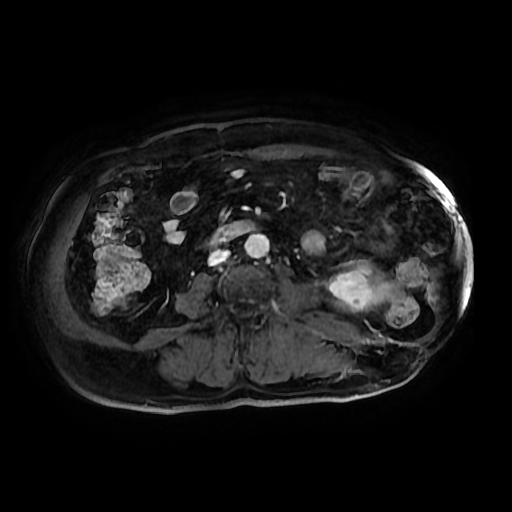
Picture 1: Axial slice of a post-contrast fat-suppressed T1-weighted MRI.
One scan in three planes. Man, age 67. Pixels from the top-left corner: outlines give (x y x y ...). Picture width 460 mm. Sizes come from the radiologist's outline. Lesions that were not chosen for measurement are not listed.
FINDINGS: Left renal mass: 39 mm in long axis; outline (357 271 364 275 371 290 371 295 362 308 355 308 331 293 329 286 339 275).
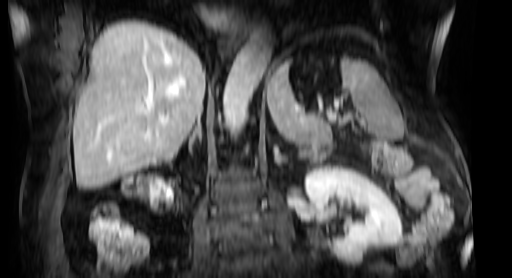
Picture 2: Post-contrast fat-suppressed T1-weighted MRI, coronal reformat.
FINDINGS: A left renal mass is seen (39 × 31 mm); outline (349 225 357 225 366 239 367 246 362 254 360 266 347 266 334 255 332 239 343 238 347 234).
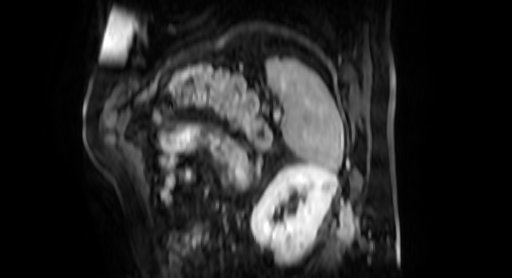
Picture 3: Post-contrast fat-suppressed T1-weighted MRI, sagittal reformat.
FINDINGS:
1. The picture shows a left renal mass, 39 × 33 mm; outline (277 225 283 225 283 232 287 238 295 238 299 235 305 236 304 240 307 246 300 261 290 266 277 266 274 261 275 255 271 247 273 233).
2. Outer part of the mass in the posterior abdominal wall: 30 × 15 mm; outline (340 211 350 211 352 212 353 237 352 239 346 242 340 242 337 233 340 227 339 212).
In three dimensions the left renal mass is 39 × 32 mm across and 38 mm from top to bottom, with a volume near 17 mL.
IMPRESSION: Tissue diagnosis of the left renal mass: clear cell renal cell carcinoma.